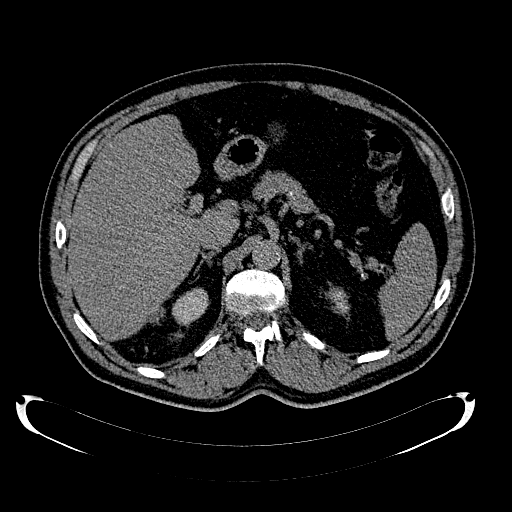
Picture 1: Delayed-phase CT, axial slice, soft-tissue window.
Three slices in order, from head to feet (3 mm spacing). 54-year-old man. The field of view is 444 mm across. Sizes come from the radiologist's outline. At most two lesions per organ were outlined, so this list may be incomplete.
The outer part of the mass in the right kidney is seen (1.8 cm in long axis).
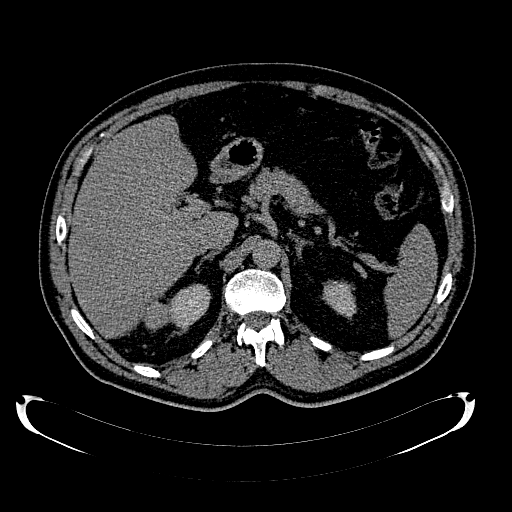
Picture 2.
The edge of the mass in the right kidney is seen (2.7 × 2.2 cm).
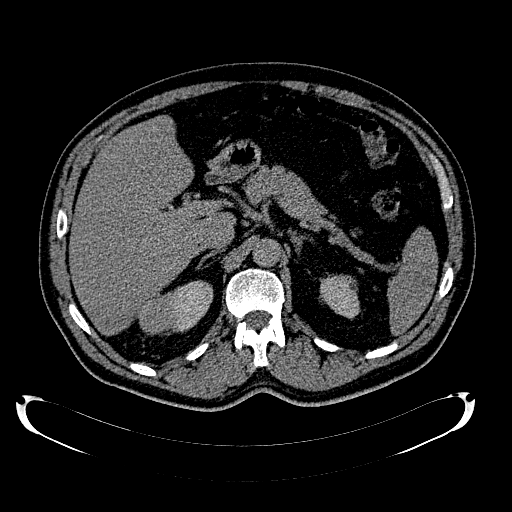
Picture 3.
The picture shows a mass in the right kidney, 3.9 × 3.1 cm.
The mass in the right kidney proved to be clear cell RCC.